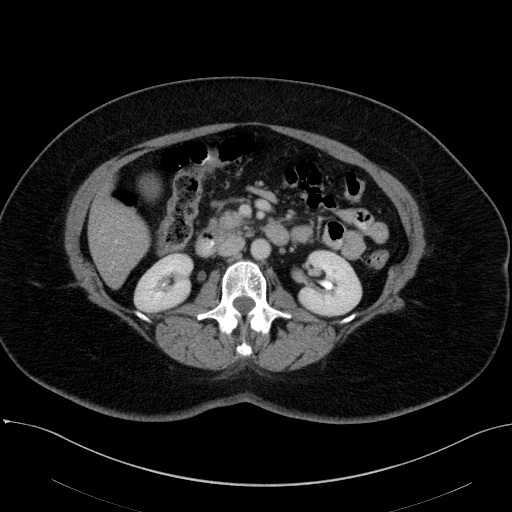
Contrast-enhanced CT, axial slice, soft-tissue window (W 350, L 50).
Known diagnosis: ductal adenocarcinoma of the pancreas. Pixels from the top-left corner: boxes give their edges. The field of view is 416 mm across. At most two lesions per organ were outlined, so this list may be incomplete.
- Mass in the head of the pancreas: 16 mm in long axis, averaging 50 HU; box (left=211, top=227, right=230, bottom=242)